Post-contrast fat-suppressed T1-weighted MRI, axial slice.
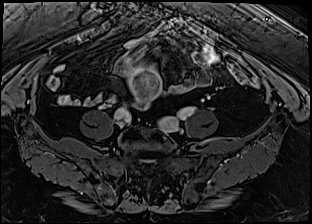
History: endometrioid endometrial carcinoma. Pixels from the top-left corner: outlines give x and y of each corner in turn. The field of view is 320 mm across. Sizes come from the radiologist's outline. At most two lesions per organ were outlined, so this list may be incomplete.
Outer part of the uterus: 3.9 × 3.5 cm; <outline>137 67 151 67 159 73 162 80 162 90 156 99 150 102 142 103 136 101 128 87 128 76 131 70</outline>.